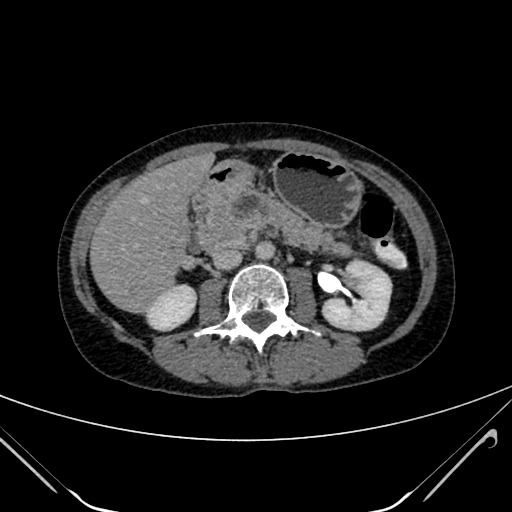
Axial slice of a contrast-enhanced CT, soft-tissue window.
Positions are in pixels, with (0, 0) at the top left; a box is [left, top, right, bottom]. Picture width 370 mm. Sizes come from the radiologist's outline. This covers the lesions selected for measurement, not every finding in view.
- Tumor in the head of the pancreas: 30 mm in long axis; box [231, 189, 270, 223]
The tumor in the head of the pancreas proved to be ductal adenocarcinoma of the pancreas.